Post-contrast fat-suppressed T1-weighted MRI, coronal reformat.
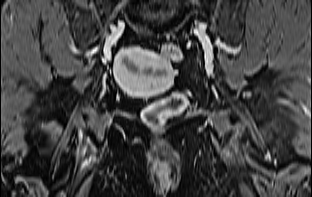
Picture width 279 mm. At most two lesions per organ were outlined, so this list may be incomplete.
FINDINGS: The uterus with the tumor inside it is seen (5.8 × 4.5 cm).
IMPRESSION: The tumor in the uterus proved to be endometrial carcinoma, endometrioid type.